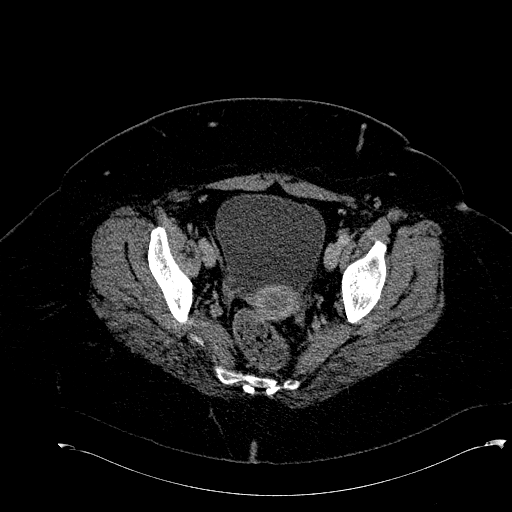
Picture 1: Axial slice of a CT, soft-tissue window (W 300, L 70).
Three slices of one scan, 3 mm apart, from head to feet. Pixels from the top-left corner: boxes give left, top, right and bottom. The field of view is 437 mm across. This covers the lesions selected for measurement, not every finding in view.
[{"finding": "outlined region in the uterus", "details": "28 × 22 mm, mean 50 HU", "box": "<box>259 291 291 316</box>"}]
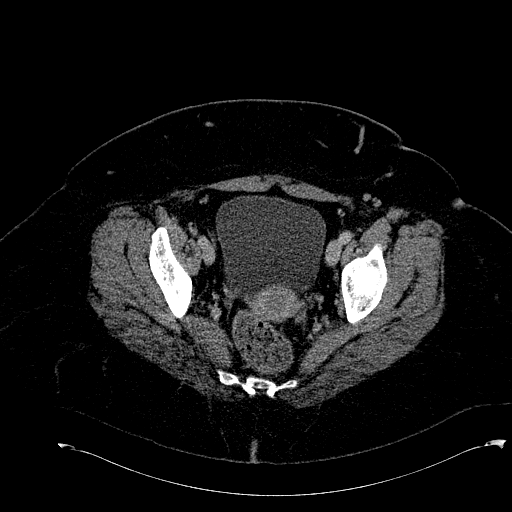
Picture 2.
[{"finding": "outlined region in the uterus", "details": "29 × 20 mm, mean 50 HU", "box": "<box>260 293 292 315</box>"}]
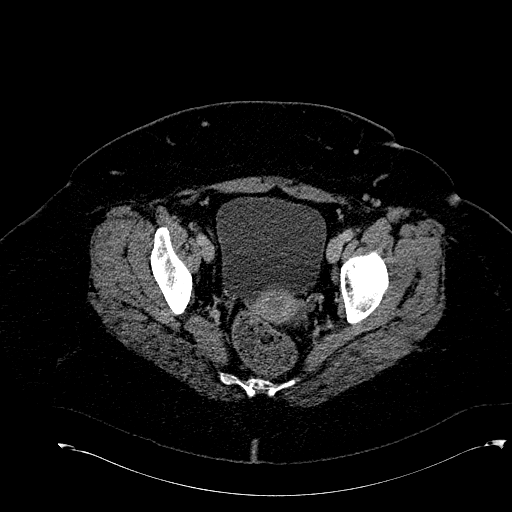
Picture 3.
[{"finding": "outlined region in the uterus", "details": "27 mm in long axis, about 55 HU", "box": "<box>261 294 292 316</box>"}]
The tumor in the uterus proved to be endometrioid adenocarcinoma of the endometrium.